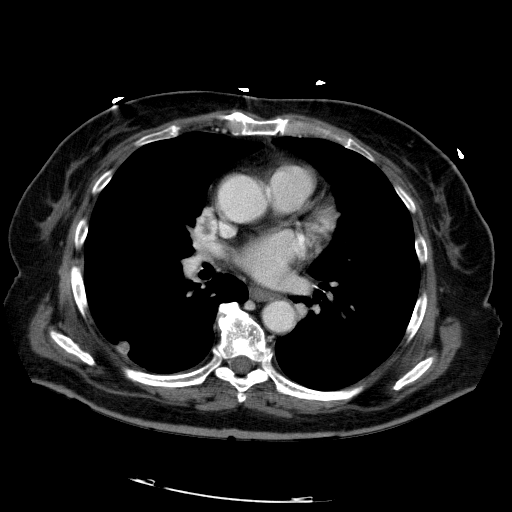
Axial slice of a contrast-enhanced CT through the chest, soft-tissue window (W 400, L 90), mean of 3 thin slices.
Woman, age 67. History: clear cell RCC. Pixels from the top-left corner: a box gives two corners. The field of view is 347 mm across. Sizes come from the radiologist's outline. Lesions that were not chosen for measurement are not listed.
Selected for measurement: Outer part of the mediastinal lymph node: 6 × 3 mm; box x1=238 y1=275 x2=246 y2=280.